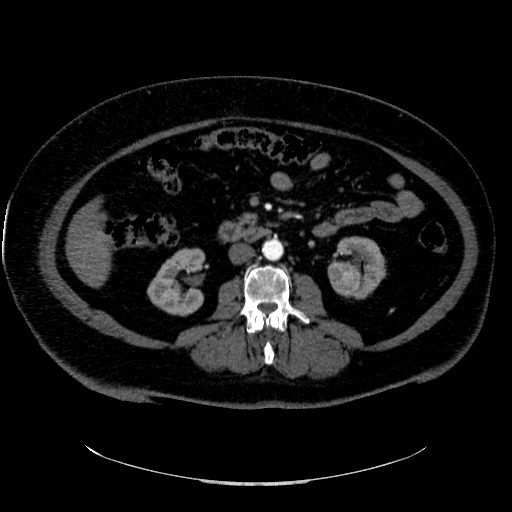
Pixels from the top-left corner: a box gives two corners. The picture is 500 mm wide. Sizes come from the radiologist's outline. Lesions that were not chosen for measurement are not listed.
The picture shows a tumor in the left kidney, 38 × 30 mm; box x1=328 y1=261 x2=360 y2=295.
Tissue diagnosis of the tumor in the left kidney: renal cell carcinoma of the clear cell type.
Contrast-enhanced CT (arterial phase), axial slice, soft-tissue window, mean of 3 thin slices.